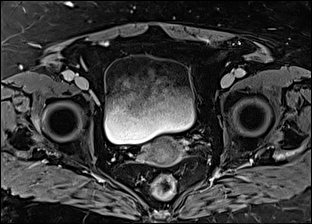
Picture 1: Axial slice of a post-contrast fat-suppressed T1-weighted MRI.
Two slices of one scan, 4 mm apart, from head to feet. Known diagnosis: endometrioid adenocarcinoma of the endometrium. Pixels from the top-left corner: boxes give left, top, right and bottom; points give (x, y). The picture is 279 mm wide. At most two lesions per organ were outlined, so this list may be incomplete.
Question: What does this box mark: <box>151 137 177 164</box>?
Answer: Uterus, 2.7 cm in long axis.
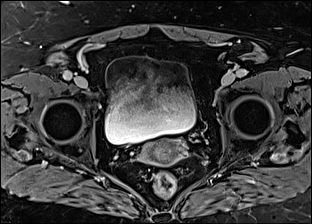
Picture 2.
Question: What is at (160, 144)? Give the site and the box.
Answer: Outer part of the uterus, 2.6 × 2.3 cm; <box>150 138 176 163</box>.